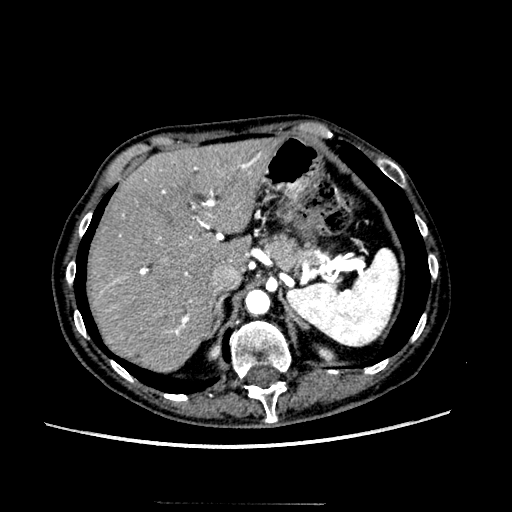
Picture 1: Contrast-enhanced CT, axial slice, soft-tissue window (W 300, L 70).
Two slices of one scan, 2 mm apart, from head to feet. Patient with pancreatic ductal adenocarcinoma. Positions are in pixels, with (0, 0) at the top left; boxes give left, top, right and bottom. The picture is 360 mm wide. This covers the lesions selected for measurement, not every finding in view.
The picture shows a lesion in the liver, 6 × 6 mm; <box>135 352 143 360</box>.
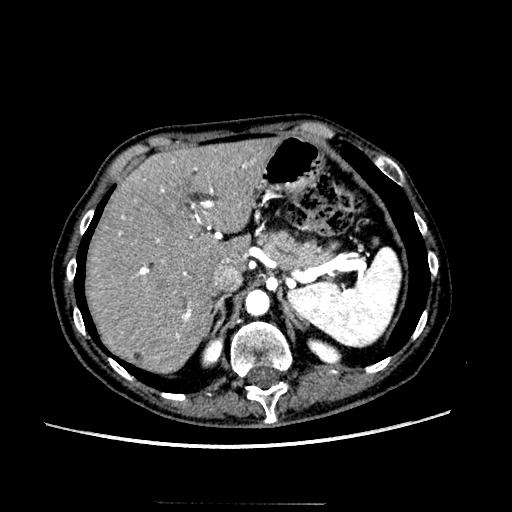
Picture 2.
A lesion in the liver is seen (10 × 8 mm); <box>132 349 144 361</box>.